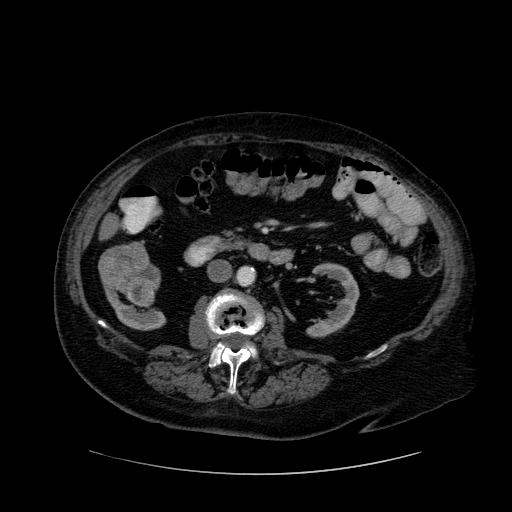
Picture 1: Axial slice of a contrast-enhanced CT, soft-tissue window (W 450, L 110).
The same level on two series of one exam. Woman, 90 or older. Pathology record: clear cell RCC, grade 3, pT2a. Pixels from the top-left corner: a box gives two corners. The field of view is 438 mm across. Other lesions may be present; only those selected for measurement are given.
A right renal mass is seen (6.1 × 4.7 cm, averaging 85 HU); box x1=99 y1=242 x2=160 y2=306.
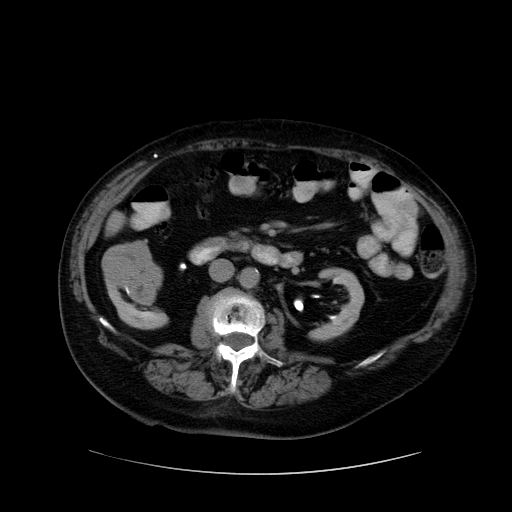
Picture 2: Contrast-enhanced CT (delayed phase), axial slice, soft-tissue window (W 400, L 90).
A right renal mass is seen (6.0 × 4.4 cm, averaging 80 HU); box x1=102 y1=241 x2=161 y2=304.
The right renal mass measures 85 HU on picture 1 and 80 HU on picture 2 (delayed phase).